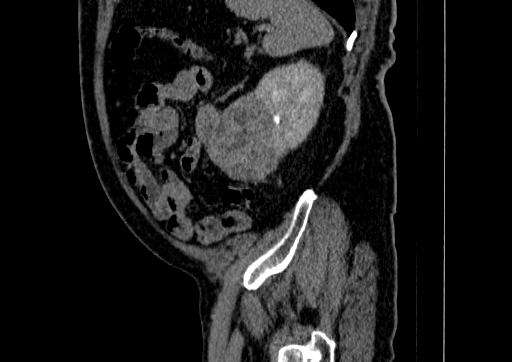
TECHNIQUE: Contrast-enhanced CT, sagittal reformat, soft-tissue window (W 400, L 90).
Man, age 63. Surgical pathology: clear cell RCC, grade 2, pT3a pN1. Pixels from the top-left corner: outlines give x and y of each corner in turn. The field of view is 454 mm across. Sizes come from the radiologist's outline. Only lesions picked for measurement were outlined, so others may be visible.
FINDINGS: Left renal mass: 8.6 × 7.6 cm, about 50 HU; <outline>242 96 268 98 264 100 264 106 273 113 271 118 278 124 274 128 277 167 271 173 255 180 237 180 221 170 210 158 195 129 195 117 202 107 213 105 214 109 219 112 232 106 231 101</outline>.